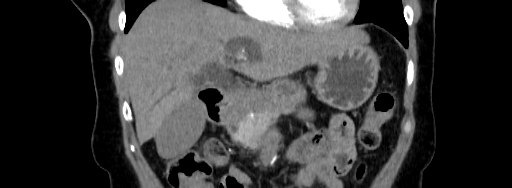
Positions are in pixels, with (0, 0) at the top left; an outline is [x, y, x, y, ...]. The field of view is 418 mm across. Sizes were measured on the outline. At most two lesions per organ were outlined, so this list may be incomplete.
FINDINGS: The picture shows a mass in the head of the pancreas, 46 mm in long axis, about 95 HU; outline [263, 110, 281, 113, 269, 121, 270, 122, 268, 130, 264, 133, 261, 142, 263, 144, 259, 147, 259, 149, 248, 149, 239, 142, 236, 143, 233, 140, 234, 138, 233, 135, 237, 127, 236, 122, 247, 118, 245, 116, 254, 116, 257, 113, 262, 112].
IMPRESSION: The mass in the head of the pancreas proved to be ductal adenocarcinoma of the pancreas.
Contrast-enhanced CT (arterial phase), coronal reformat, soft-tissue window (W 350, L 50).